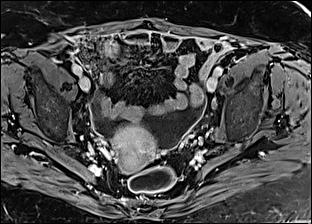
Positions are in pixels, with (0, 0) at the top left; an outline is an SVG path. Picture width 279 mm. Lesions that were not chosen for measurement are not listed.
The tumor-bearing uterus is seen (46 mm in long axis); outline M134 124L147 129L156 138V152L154 158L141 169L128 174L123 173L119 167L114 152L113 136L118 127Z.
The tumor in the uterus proved to be endometrial carcinoma, endometrioid type.
Post-contrast fat-suppressed T1-weighted MRI, axial slice.